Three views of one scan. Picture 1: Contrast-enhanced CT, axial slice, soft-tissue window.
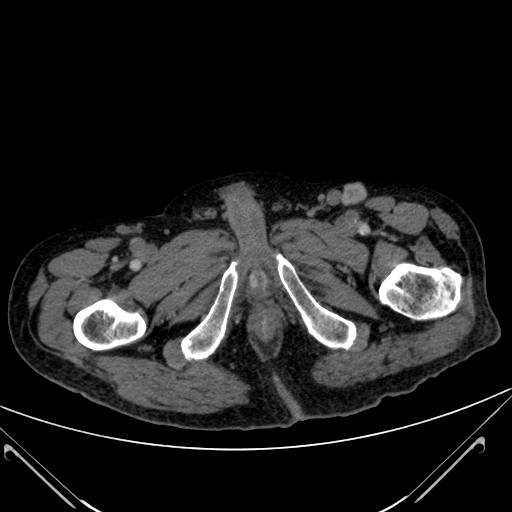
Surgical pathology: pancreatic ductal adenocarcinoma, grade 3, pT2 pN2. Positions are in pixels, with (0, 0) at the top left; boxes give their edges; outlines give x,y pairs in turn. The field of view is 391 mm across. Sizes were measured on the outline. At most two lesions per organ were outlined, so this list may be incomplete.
Measured lesion: Inguinal lymph node: 2.2 × 1.8 cm; outline (354,182,362,183,366,191,366,197,354,203,346,205,343,204,342,197,345,184).
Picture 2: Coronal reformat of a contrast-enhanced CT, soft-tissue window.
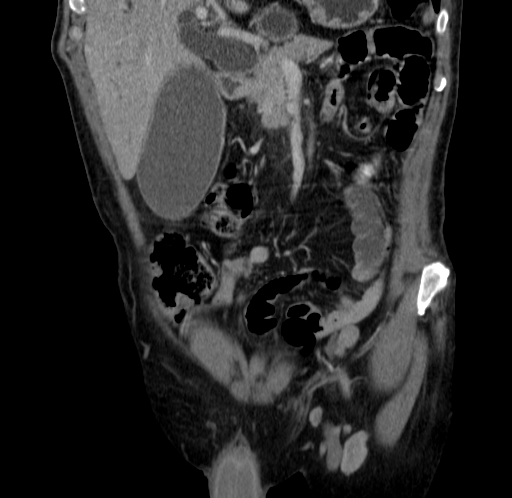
Mass in the head of the pancreas: 1.1 × 1.0 cm; box (left=258, top=86, right=270, bottom=97). An inguinal lymph node is seen (1.9 cm in short axis); outline (358,431,364,431,366,445,364,459,356,471,345,475,340,468,344,444,352,435).
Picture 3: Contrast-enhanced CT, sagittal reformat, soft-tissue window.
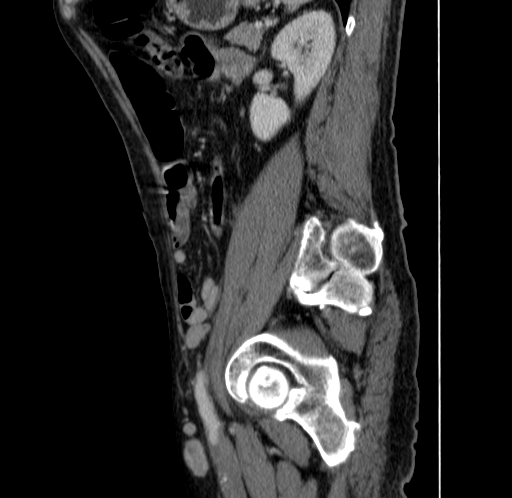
The picture shows an inguinal lymph node, 1.7 cm in short axis; outline (189,439,199,440,203,448,208,468,204,476,201,477,194,475,185,462,184,452,186,442).
In three dimensions the inguinal lymph node is 2.2 × 1.8 × 3.8 cm (long axis, short axis, height), with a volume near 6.6 mL.